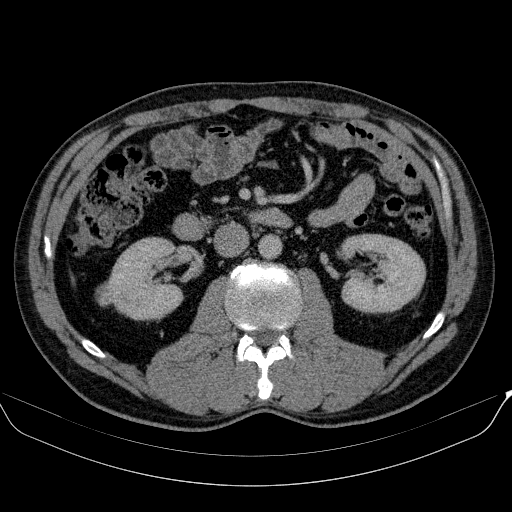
TECHNIQUE: Contrast-enhanced CT, axial slice, soft-tissue window.
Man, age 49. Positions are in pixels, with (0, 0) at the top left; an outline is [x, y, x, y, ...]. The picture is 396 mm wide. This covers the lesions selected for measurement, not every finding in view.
FINDINGS: The picture shows the edge of the mass in the right kidney, 32 mm in long axis; outline [107, 283, 124, 291, 130, 295, 132, 300, 131, 309, 126, 312, 120, 312, 112, 303, 105, 305, 99, 305, 94, 297, 95, 287, 100, 284].